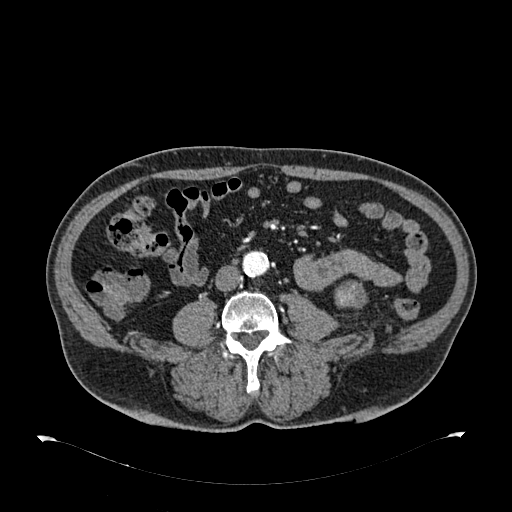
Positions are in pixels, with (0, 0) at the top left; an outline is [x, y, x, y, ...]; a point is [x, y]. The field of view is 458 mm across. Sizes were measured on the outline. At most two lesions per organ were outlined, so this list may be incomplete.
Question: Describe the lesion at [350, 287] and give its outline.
Answer: Edge of the tumor in the left kidney, 3.1 × 2.5 cm; outline [346, 281, 356, 281, 362, 284, 367, 296, 367, 302, 360, 307, 338, 306, 334, 300, 334, 293, 336, 287, 341, 283].
Arterial-phase CT, axial slice, soft-tissue window (W 400, L 40).